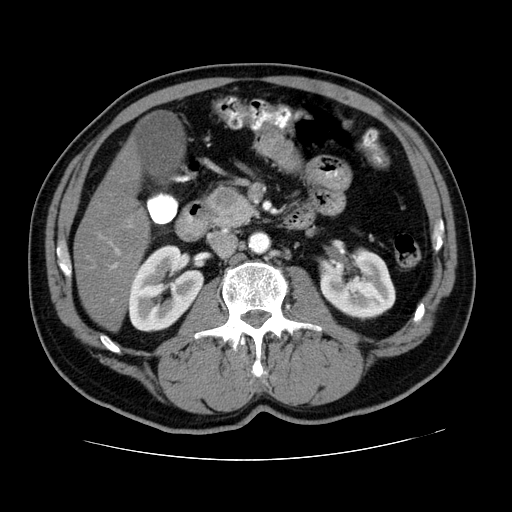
Picture 1: Axial slice of a contrast-enhanced CT, soft-tissue window (W 350, L 50).
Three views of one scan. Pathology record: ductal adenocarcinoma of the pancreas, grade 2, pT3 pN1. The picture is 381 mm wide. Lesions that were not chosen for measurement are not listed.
- Mass in the head of the pancreas: 20 × 18 mm, about 65 HU
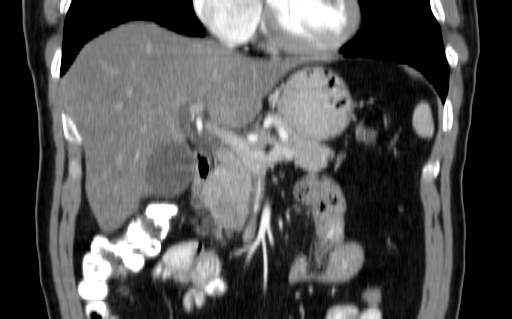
Picture 2: Coronal reformat of a contrast-enhanced CT, soft-tissue window (W 350, L 50).
- Mass in the head of the pancreas: 33 × 19 mm, averaging 75 HU
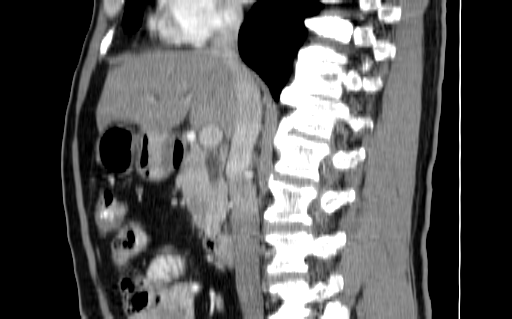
Picture 3: Contrast-enhanced CT, sagittal reformat, soft-tissue window (W 350, L 50).
- Mass in the head of the pancreas: 31 × 17 mm, averaging 75 HU
Whole mass in the head of the pancreas: 20 × 18 mm across and 30 mm from top to bottom; volume about 5.1 mL.